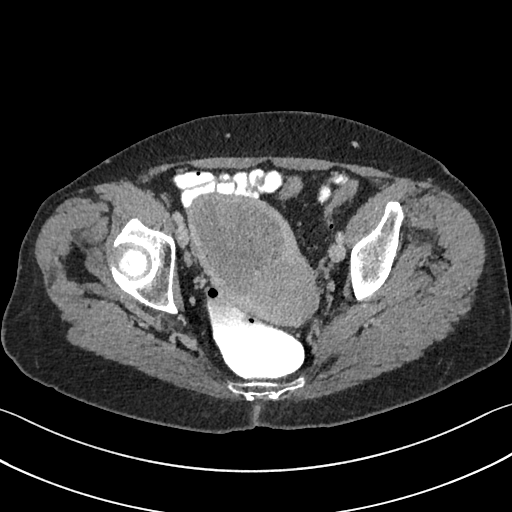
Picture 1: Contrast-enhanced CT (venous phase), axial slice, soft-tissue window (W 400, L 40).
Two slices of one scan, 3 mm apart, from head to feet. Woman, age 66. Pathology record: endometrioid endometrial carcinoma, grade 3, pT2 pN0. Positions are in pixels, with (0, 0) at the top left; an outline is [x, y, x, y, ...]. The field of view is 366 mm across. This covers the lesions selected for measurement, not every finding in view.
The picture shows the tumor-bearing uterus, 118 × 69 mm, about 70 HU; outline [209, 193, 241, 196, 265, 202, 281, 214, 292, 232, 318, 291, 315, 312, 302, 325, 293, 327, 265, 321, 234, 303, 212, 281, 200, 262, 189, 230, 187, 209, 198, 197].
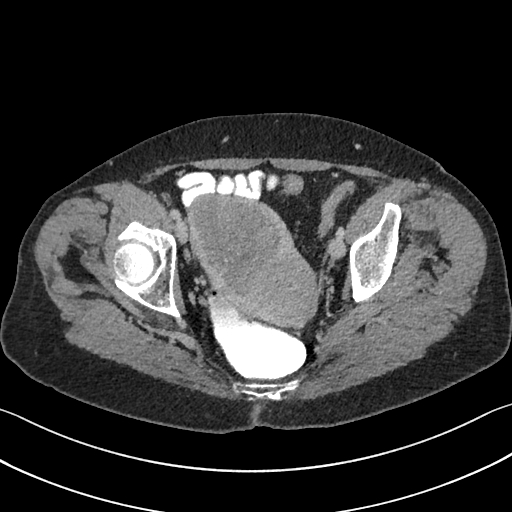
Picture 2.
The picture shows the tumor-bearing uterus, 119 × 67 mm, about 70 HU; outline [205, 194, 222, 194, 252, 200, 267, 205, 280, 217, 297, 250, 313, 272, 317, 285, 318, 302, 315, 313, 301, 327, 281, 326, 252, 316, 228, 300, 211, 283, 193, 246, 189, 210, 197, 197].